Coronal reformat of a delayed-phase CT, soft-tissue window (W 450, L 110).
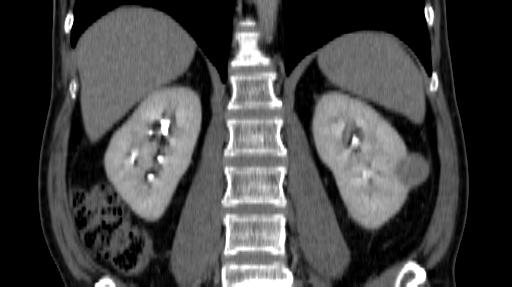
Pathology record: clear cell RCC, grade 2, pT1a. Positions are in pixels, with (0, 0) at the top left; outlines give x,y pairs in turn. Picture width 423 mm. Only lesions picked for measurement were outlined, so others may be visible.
[{"finding": "tumor in the left kidney", "details": "31 mm in long axis, mean 70 HU", "outline": "(409,153,418,153,427,159,429,163,430,170,426,180,420,184,400,184,394,173,394,168,398,160,403,158)"}]